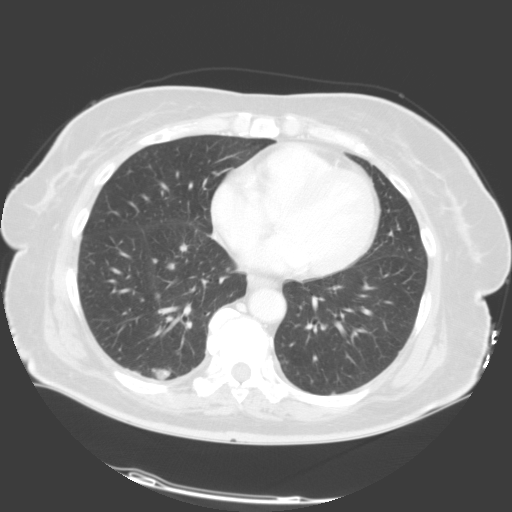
Picture 1: CT, axial slice through the chest, lung window, mean of 3 thin slices.
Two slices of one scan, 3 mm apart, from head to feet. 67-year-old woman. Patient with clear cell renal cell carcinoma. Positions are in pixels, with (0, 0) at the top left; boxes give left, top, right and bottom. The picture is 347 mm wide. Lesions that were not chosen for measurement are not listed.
- Right pulmonary lesion: 1.0 × 0.6 cm; <box>155 370 169 378</box>
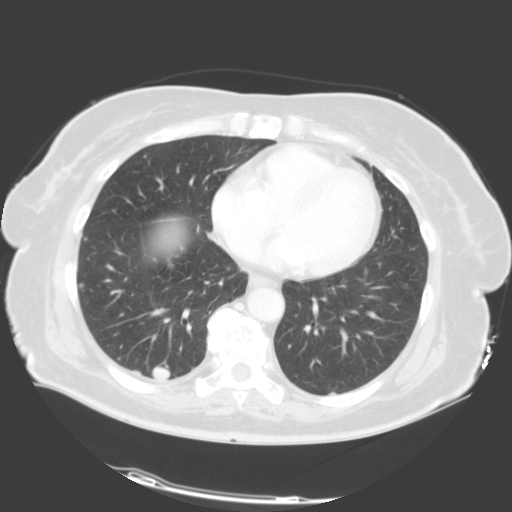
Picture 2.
- Right pulmonary lesion: 1.2 × 0.8 cm; <box>152 368 169 379</box>